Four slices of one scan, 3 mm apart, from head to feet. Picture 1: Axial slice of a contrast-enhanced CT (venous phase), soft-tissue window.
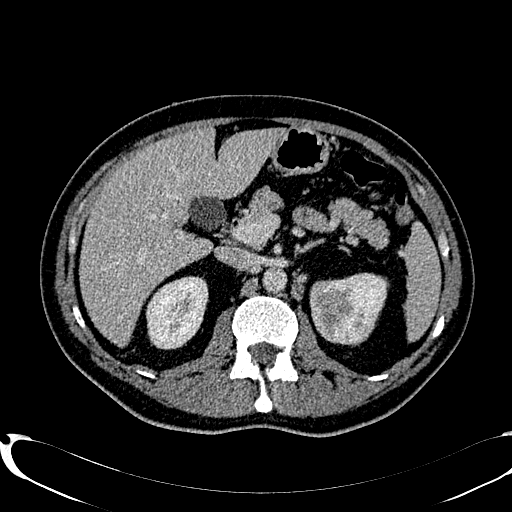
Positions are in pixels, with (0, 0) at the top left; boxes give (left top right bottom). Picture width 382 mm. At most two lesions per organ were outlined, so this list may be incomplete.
- Outer part of the retroperitoneal lymph node: 4 mm in short axis; box (298 286 303 292)
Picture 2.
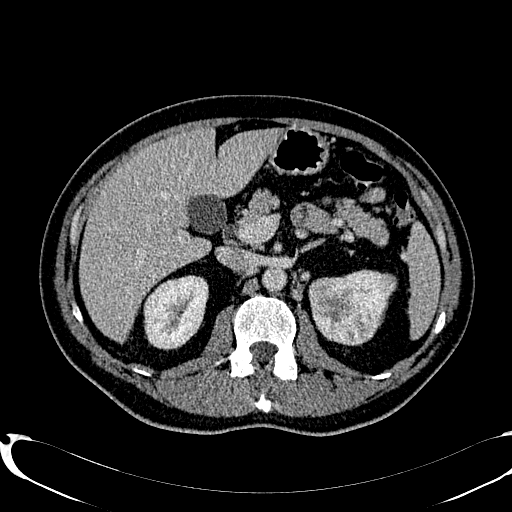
- Edge of the retroperitoneal lymph node: 5 mm in short axis; box (297 285 303 292)
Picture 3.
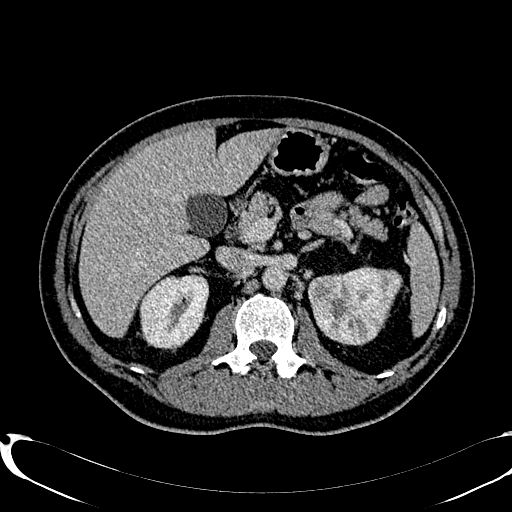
- Edge of the retroperitoneal lymph node: 6 mm in short axis; box (296 284 305 291)
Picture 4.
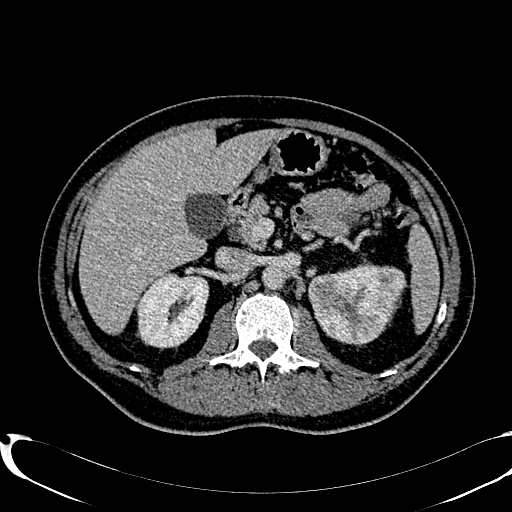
- Retroperitoneal lymph node: 8 × 7 mm; box (296 283 305 292)